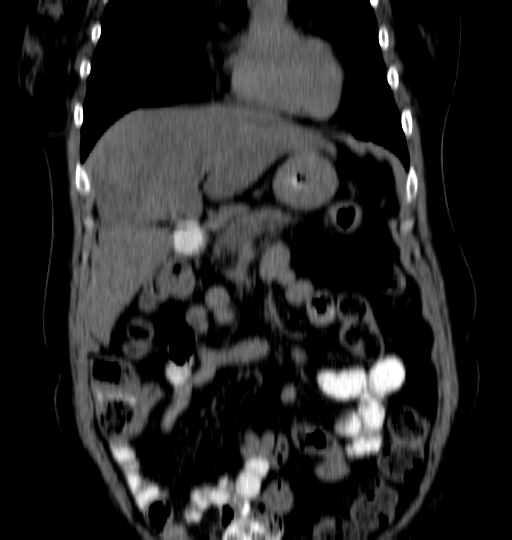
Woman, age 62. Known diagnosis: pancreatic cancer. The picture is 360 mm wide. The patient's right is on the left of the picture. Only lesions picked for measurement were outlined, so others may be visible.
Pancreatic mass: 27 mm in long axis, about 15 HU.
Coronal reformat of a CT, soft-tissue window (W 300, L 70).